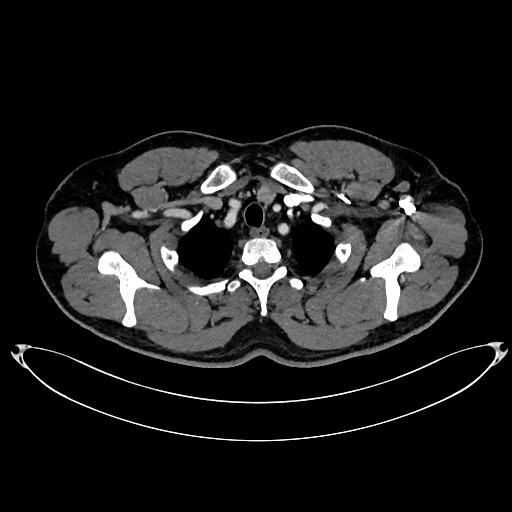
Picture 1: Axial slice of an arterial-phase CT, soft-tissue window (W 400, L 90).
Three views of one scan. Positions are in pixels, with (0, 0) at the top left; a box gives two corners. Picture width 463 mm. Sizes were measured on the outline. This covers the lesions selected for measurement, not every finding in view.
FINDINGS: An axillary lymph node is seen (16 × 10 mm, about 50 HU); box x1=393 y1=181 x2=409 y2=191.
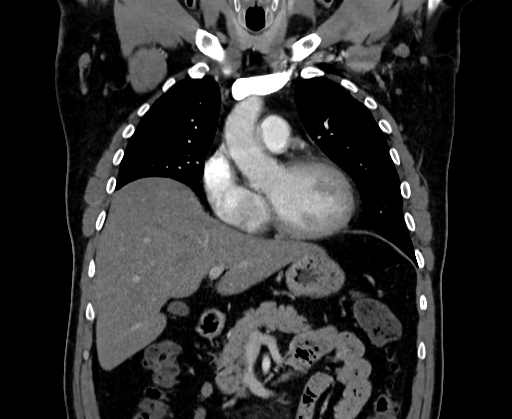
Picture 2: Arterial-phase CT, coronal reformat, soft-tissue window (W 400, L 90).
FINDINGS: Axillary lymph node: 15 × 13 mm, mean 45 HU; box x1=393 y1=42 x2=409 y2=57.
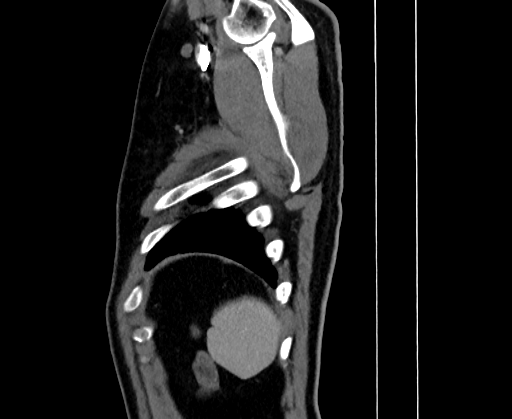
Picture 3: Arterial-phase CT, sagittal reformat, soft-tissue window (W 400, L 90).
FINDINGS: The picture shows an axillary lymph node, 14 × 9 mm, mean 40 HU; box x1=181 y1=42 x2=191 y2=57.
Whole axillary lymph node: 16 × 10 mm across and 14 mm from top to bottom; volume about 0.9 mL.